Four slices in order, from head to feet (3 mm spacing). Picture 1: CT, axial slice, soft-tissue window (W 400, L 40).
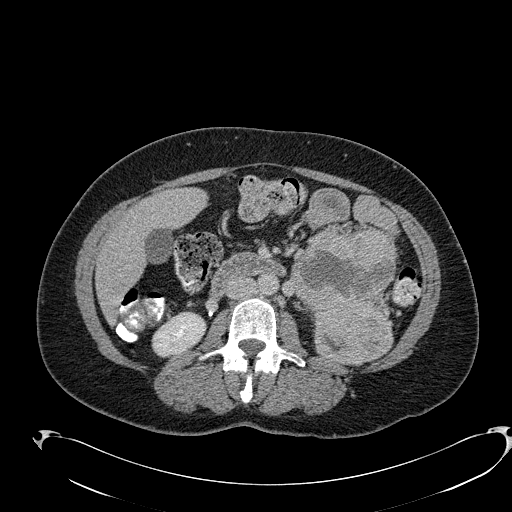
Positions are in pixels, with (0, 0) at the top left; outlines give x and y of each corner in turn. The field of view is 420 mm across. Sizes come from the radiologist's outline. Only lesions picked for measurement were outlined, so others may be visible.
FINDINGS: Left renal mass: 115 mm in long axis, averaging 70 HU; <outline>371 228 388 236 395 247 395 270 382 294 388 310 393 340 388 350 379 357 355 364 345 361 338 352 338 346 322 333 314 313 300 300 293 285 293 265 313 236 324 230 348 234</outline>.
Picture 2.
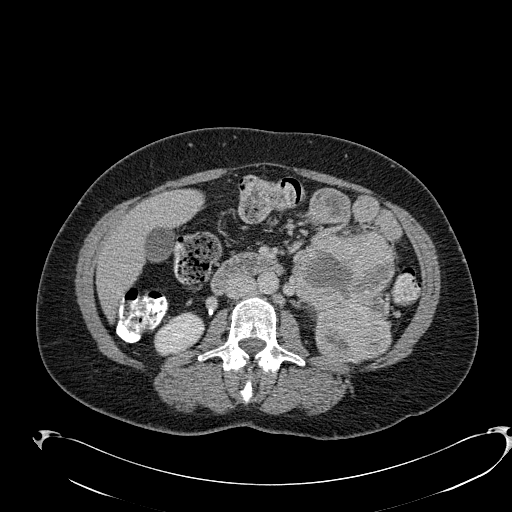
FINDINGS: Left renal mass: 110 mm in long axis, about 75 HU; <outline>371 233 385 239 390 246 394 258 393 272 379 296 382 313 390 327 391 341 379 355 360 360 353 359 345 343 326 331 316 311 296 291 295 266 314 239 323 234 351 236</outline>.
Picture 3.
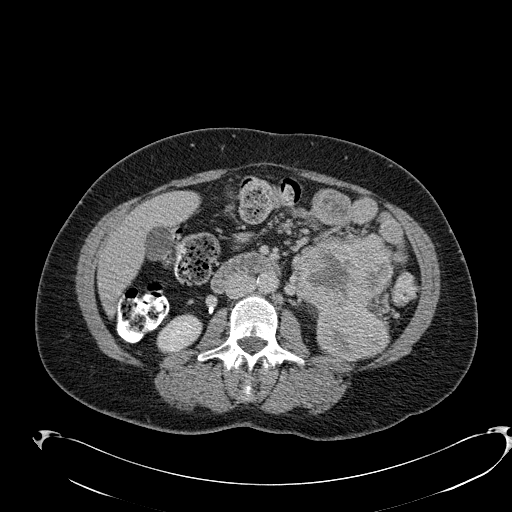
FINDINGS: Left renal mass: 104 mm in long axis, about 80 HU; <outline>375 234 382 239 389 253 392 274 386 286 371 298 368 308 384 323 388 339 381 351 359 356 349 342 328 325 315 306 301 296 297 269 303 253 323 239</outline>.
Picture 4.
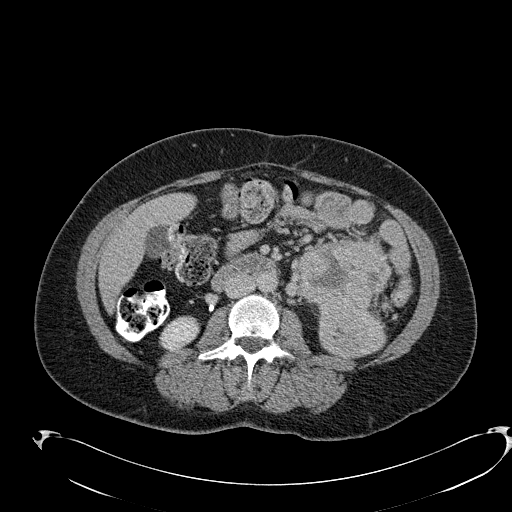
FINDINGS: The picture shows a left renal mass, 100 × 78 mm, averaging 80 HU; <outline>372 236 379 240 391 273 383 289 372 296 368 306 369 313 381 324 385 340 378 350 363 353 317 304 302 296 299 289 302 256 307 251 333 242 363 241</outline>.
IMPRESSION: Tissue diagnosis of the left renal mass: clear cell renal cell carcinoma.